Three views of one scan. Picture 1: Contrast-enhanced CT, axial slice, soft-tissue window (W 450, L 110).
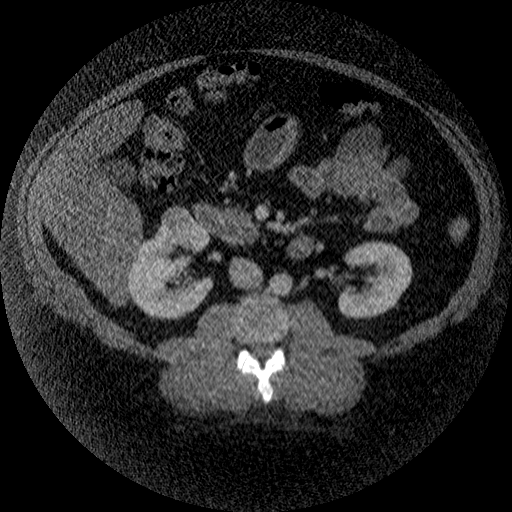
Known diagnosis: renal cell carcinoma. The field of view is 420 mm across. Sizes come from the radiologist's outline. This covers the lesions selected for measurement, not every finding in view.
Measured lesion:
- Right renal lesion: 26 × 23 mm
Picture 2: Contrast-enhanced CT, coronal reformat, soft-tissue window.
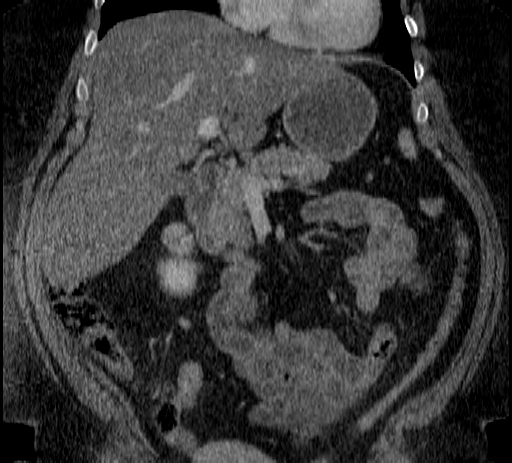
- Right renal lesion: 25 × 23 mm
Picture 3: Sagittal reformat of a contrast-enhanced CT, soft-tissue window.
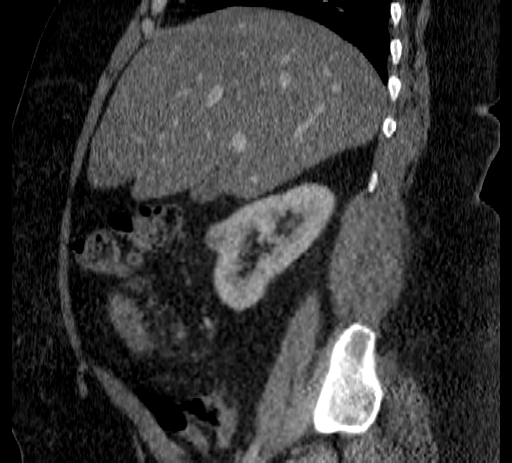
- Right renal lesion: 26 mm in long axis
Over the whole scan the right renal lesion measures 26 × 23 × 22 mm (long axis, short axis, height), about 6.4 mL.